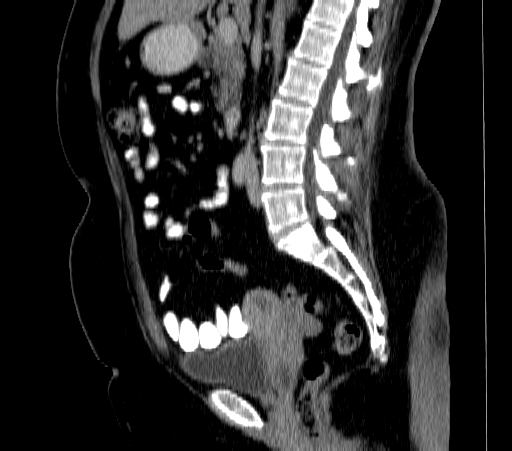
CT, sagittal reformat, soft-tissue window (W 300, L 70).
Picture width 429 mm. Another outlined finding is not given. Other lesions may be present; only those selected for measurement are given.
- Region outlined for the tumor in the uterus (part 1 of 2): 30 × 17 mm
- Region outlined for the tumor in the uterus (part 2 of 2): 25 mm in long axis
Tissue diagnosis of the tumor in the uterus: endometrioid endometrial carcinoma.